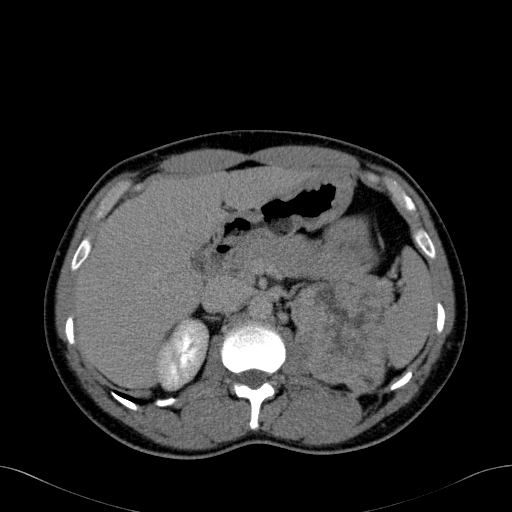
Picture 1: Axial slice of a contrast-enhanced CT (delayed phase), soft-tissue window (W 400, L 90).
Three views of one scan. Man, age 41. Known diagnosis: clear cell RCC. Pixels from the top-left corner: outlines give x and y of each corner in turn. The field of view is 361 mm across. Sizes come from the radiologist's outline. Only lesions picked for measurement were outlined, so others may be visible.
The picture shows a left renal mass, 88 mm in long axis, mean 65 HU; <outline>315 282 344 282 366 290 381 302 384 315 386 352 384 375 379 386 370 391 355 393 343 383 332 384 318 379 297 357 294 348 297 328 292 317 292 303 304 286</outline>.
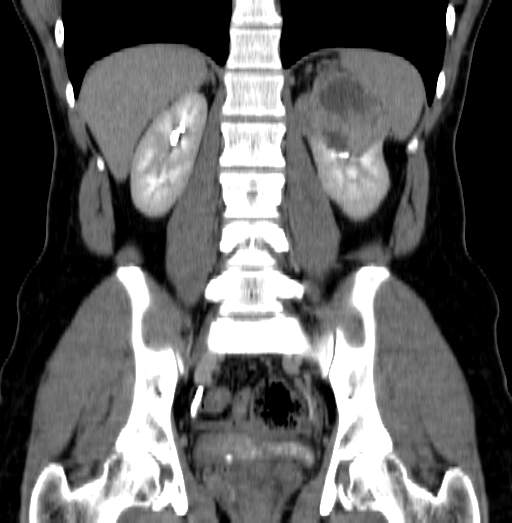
Picture 2: Delayed-phase CT, coronal reformat, soft-tissue window (W 400, L 90).
Left renal mass: 70 × 60 mm, averaging 60 HU; <outline>324 68 349 69 365 81 386 111 390 126 386 138 362 156 329 152 308 139 294 112 294 103 301 94 309 92 315 78</outline>.
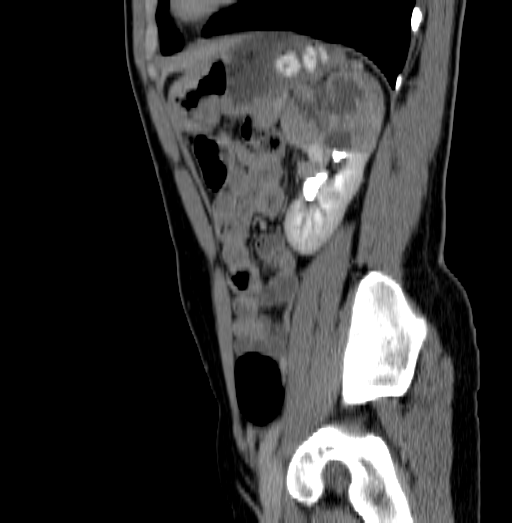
Picture 3: Sagittal reformat of a delayed-phase CT, soft-tissue window (W 400, L 90).
The picture shows a left renal mass, 77 mm in long axis, about 60 HU; <outline>341 68 362 68 376 77 383 99 383 113 373 151 323 152 318 148 295 147 285 139 280 125 281 112 287 99 297 90 322 84</outline>.
In three dimensions the left renal mass is 90 × 70 mm across and 63 mm from top to bottom, with a volume near 160 mL.